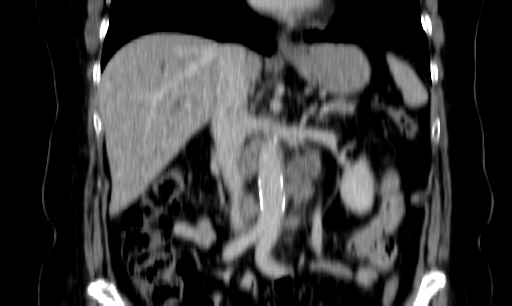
Contrast-enhanced CT, coronal reformat, soft-tissue window.
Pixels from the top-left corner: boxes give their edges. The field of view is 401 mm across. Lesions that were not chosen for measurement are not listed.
| Finding | Details | Position |
|---|---|---|
| Para-aortic lymph node (no. 1) | 15 mm in short axis | box (left=239, top=138, right=260, bottom=178) |
| Para-aortic lymph node (no. 2) | 24 mm in short axis | box (left=288, top=153, right=320, bottom=183) |